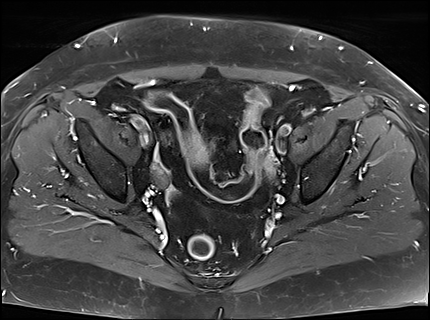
Picture 1: Post-contrast fat-suppressed T1-weighted MRI, axial slice.
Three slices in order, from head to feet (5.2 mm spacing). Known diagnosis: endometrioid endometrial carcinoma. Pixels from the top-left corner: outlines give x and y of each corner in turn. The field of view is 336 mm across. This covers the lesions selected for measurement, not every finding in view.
- Outer part of the uterus: 31 × 18 mm; <outline>189 129 197 130 206 147 208 158 206 164 202 166 192 165 183 150 183 136 184 132</outline>
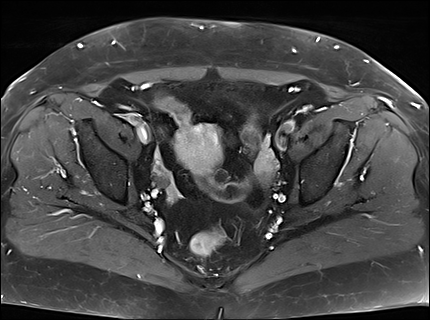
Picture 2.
- Tumor-bearing uterus: 42 × 39 mm; <outline>211 123 217 129 223 157 218 167 206 174 199 174 183 164 175 149 174 137 183 128</outline>
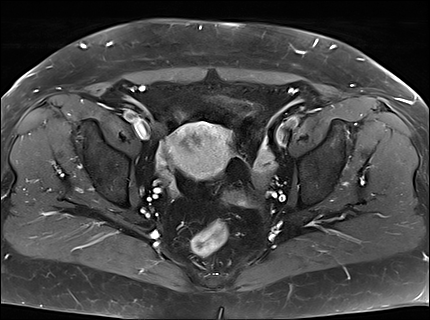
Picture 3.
- Tumor-bearing uterus: 51 mm in long axis; <outline>190 122 208 122 224 130 228 141 228 159 224 169 209 177 197 177 177 168 166 147 167 138 176 127</outline>